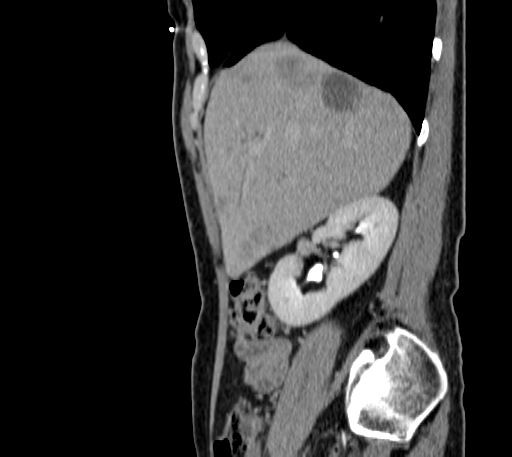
Contrast-enhanced CT, sagittal reformat, soft-tissue window (W 360, L 60).
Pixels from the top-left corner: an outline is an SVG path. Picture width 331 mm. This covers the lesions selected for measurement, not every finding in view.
Lesions selected for measurement:
- Mass in the liver (no. 1): 32 × 24 mm, mean 65 HU; outline M288 51L306 56L313 60V68L321 75L309 87L288 89L281 83L278 70L274 66L277 58L286 55Z
- Mass in the liver (no. 2): 30 × 28 mm, averaging 20 HU; outline M327 72H344L359 84L362 94L353 108L345 113H330L324 108L317 89L320 86L317 82Z